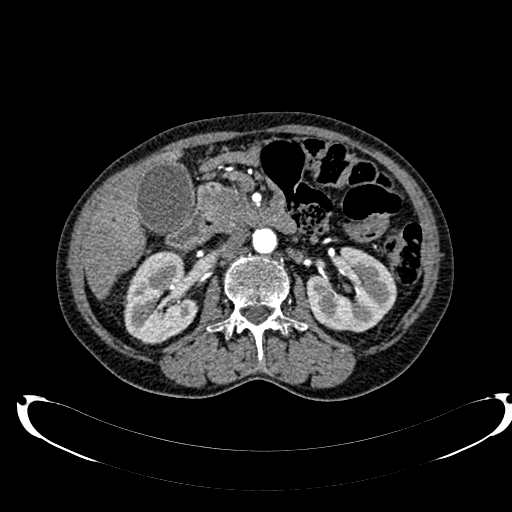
Picture 1: Contrast-enhanced CT, axial slice, soft-tissue window (W 350, L 50).
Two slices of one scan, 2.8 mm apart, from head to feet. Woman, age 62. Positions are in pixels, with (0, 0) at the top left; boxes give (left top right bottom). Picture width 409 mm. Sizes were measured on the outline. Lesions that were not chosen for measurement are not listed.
- Mass in the head of the pancreas: 35 × 26 mm, mean 50 HU; box (214 188 251 229)
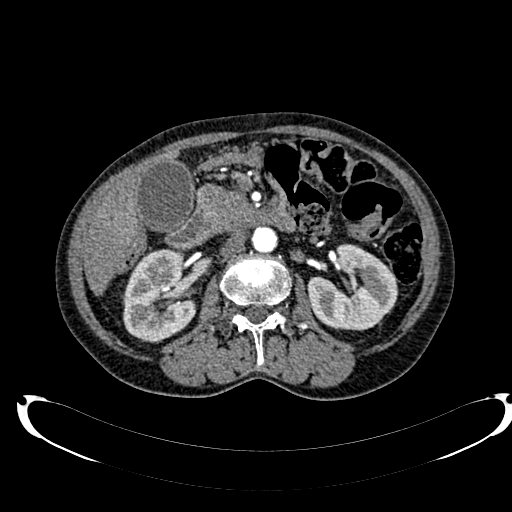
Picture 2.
- Mass in the head of the pancreas: 34 × 27 mm, averaging 55 HU; box (214 190 251 225)
The mass in the head of the pancreas proved to be ductal adenocarcinoma of the pancreas.